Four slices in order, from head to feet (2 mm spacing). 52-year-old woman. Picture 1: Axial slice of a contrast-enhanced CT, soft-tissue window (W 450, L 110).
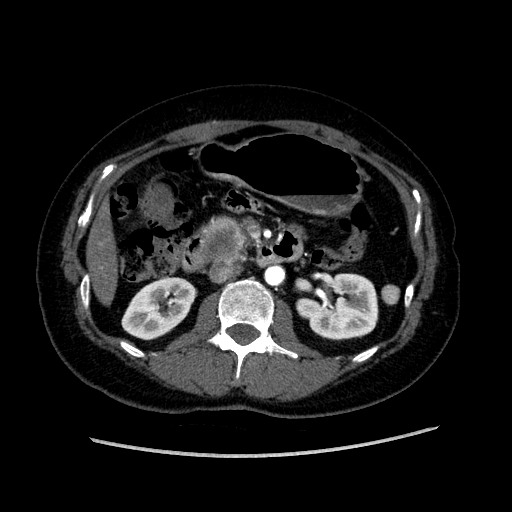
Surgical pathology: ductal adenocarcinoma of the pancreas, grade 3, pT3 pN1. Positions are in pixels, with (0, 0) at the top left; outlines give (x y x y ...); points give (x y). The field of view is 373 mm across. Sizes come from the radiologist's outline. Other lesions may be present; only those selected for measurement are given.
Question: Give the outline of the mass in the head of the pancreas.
Answer: Outline (228 227 234 229 235 242 230 248 219 252 211 252 207 250 206 246 215 232), 2.5 × 1.5 cm, about 55 HU.
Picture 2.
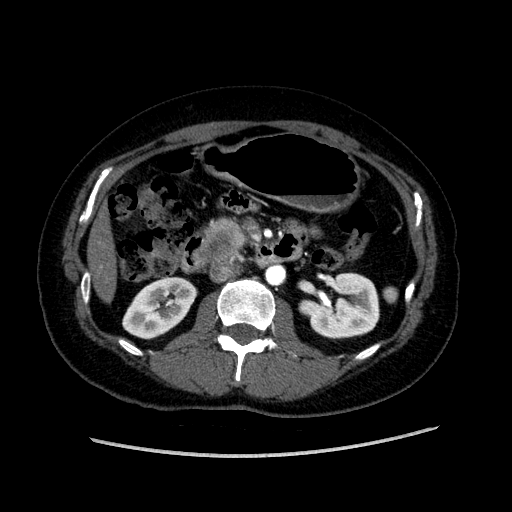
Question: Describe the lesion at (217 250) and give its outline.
Answer: Mass in the head of the pancreas, 2.4 cm in long axis, mean 60 HU; outline (223 232 230 234 231 241 228 251 219 256 205 257 204 249 208 240 213 234).
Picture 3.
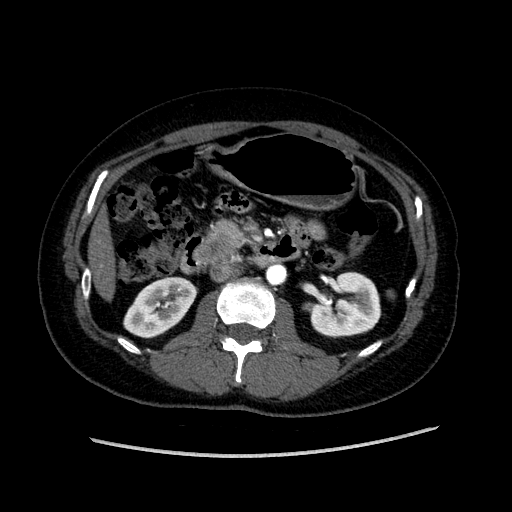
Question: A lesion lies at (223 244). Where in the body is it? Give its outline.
Answer: Edge of the mass in the head of the pancreas, 1.7 × 1.0 cm; outline (223 237 227 240 227 246 222 251 214 254 209 254 207 252 207 248 212 241).
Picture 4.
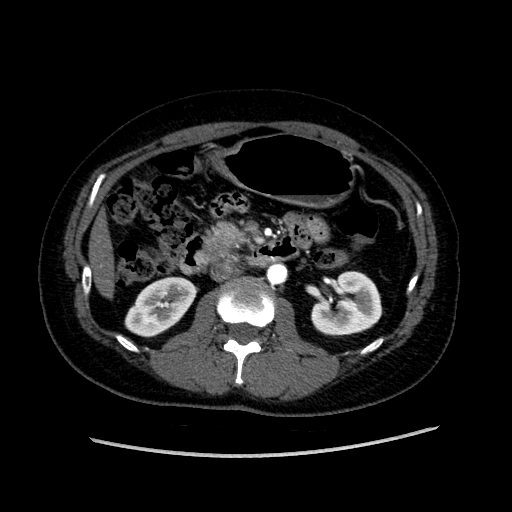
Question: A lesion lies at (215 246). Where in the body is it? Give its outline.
Answer: Outer part of the mass in the head of the pancreas, 1.5 cm in long axis; outline (221 236 225 238 225 242 223 246 214 251 210 251 208 249 208 244 211 240).